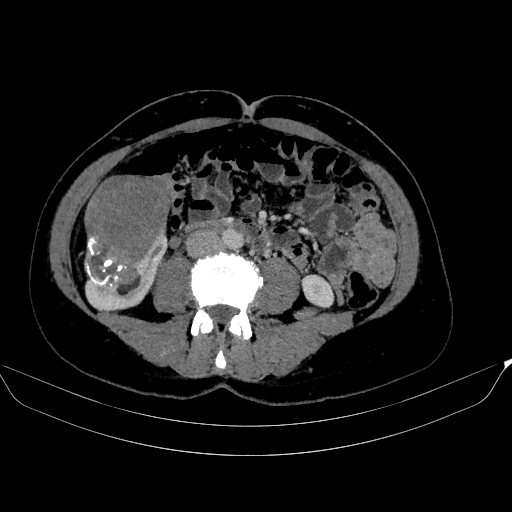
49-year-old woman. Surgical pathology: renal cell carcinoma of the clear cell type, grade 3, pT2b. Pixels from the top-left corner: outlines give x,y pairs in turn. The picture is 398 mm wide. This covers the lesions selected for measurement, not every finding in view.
| Finding | Details | Position |
|---|---|---|
| Right renal lesion | 4.8 cm in long axis, mean 85 HU | outline (88,238,96,239,128,255,137,271,135,280,130,283,105,286,91,281,85,267) |
| Mass in the right kidney | 6.9 cm in long axis, about 45 HU | outline (126,175,145,178,161,186,167,195,168,210,163,229,146,252,129,254,90,235,86,230,86,206,99,185,109,177) |
Contrast-enhanced CT (venous phase), axial slice, soft-tissue window (W 300, L 70).